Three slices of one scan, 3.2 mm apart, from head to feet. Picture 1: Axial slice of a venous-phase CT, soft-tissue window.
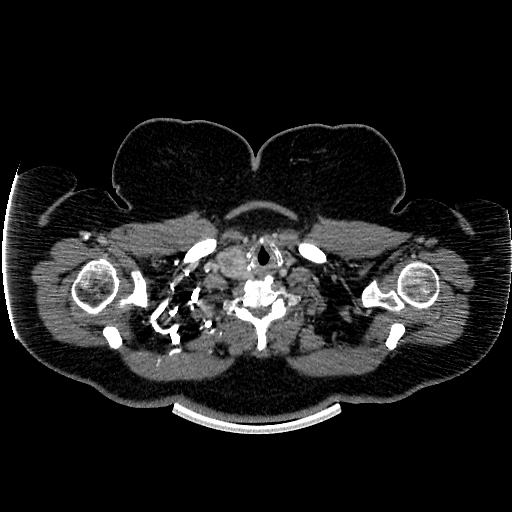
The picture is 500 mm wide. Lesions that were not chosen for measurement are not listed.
FINDINGS: A thyroid lesion is seen (35 × 28 mm).
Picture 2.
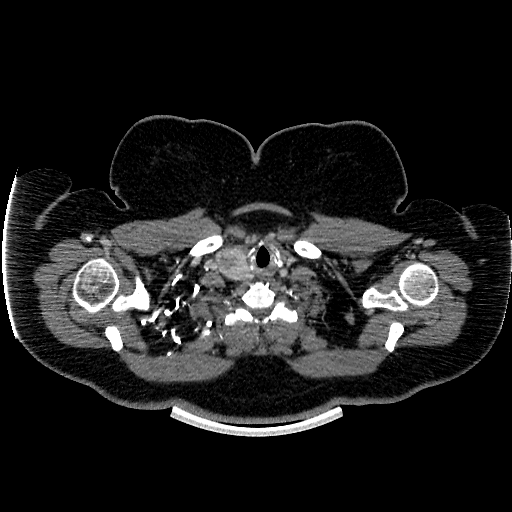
FINDINGS: Thyroid lesion: 40 mm in long axis.
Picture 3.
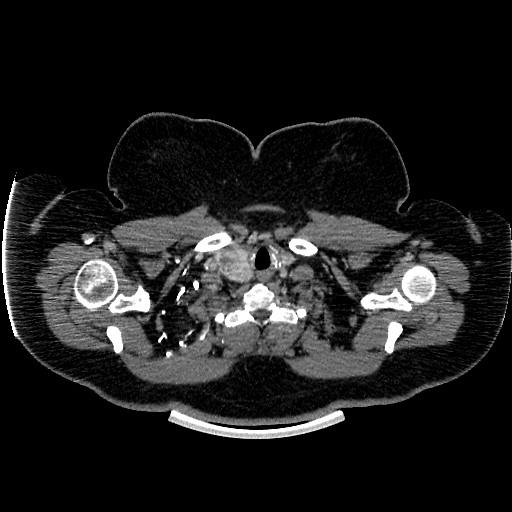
FINDINGS: A thyroid lesion is seen (43 × 32 mm).